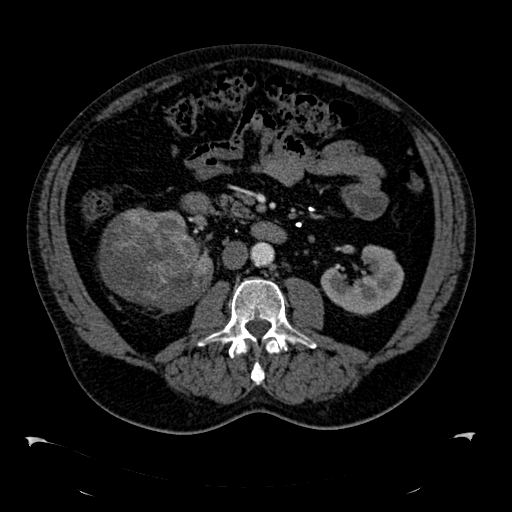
Picture 1: Axial slice of a contrast-enhanced CT, soft-tissue window (W 450, L 110), mean of 3 thin slices. 441 mm wide.
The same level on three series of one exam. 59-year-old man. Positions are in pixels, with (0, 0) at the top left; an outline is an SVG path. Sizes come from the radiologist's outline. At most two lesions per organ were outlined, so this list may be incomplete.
[{"finding": "tumor in the right kidney", "details": "101 × 85 mm, averaging 45 HU", "outline": "M131 209L150 213L170 211L183 217L185 232L194 241L198 254L205 255L212 265L210 280L198 299L187 306L169 308L132 300L107 286L98 268L99 246L105 228L120 213Z"}]
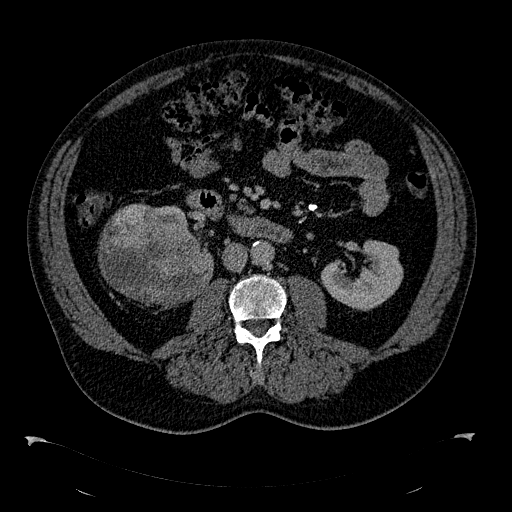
Picture 2: Axial slice of a contrast-enhanced CT, soft-tissue window (W 450, L 110). 441 mm wide.
[{"finding": "tumor in the right kidney", "details": "102 mm in long axis, about 55 HU", "outline": "M133 204L183 218L197 242L212 256V271L207 284L196 296L171 306L145 302L116 290L104 279L97 257L99 240L108 219L125 206Z"}]
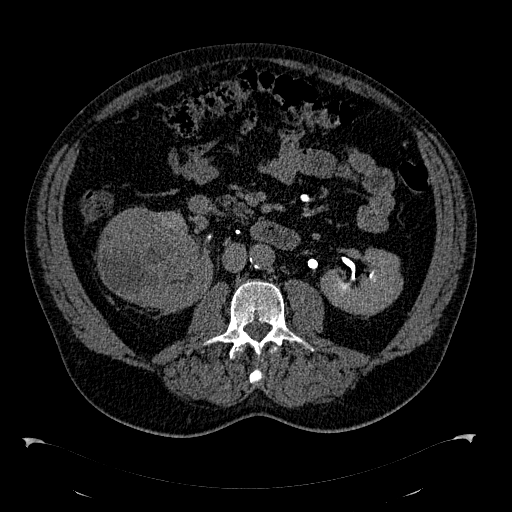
Picture 3: Delayed-phase CT, axial slice, soft-tissue window (W 450, L 110). 438 mm wide.
[{"finding": "tumor in the right kidney", "details": "103 × 86 mm, averaging 45 HU", "outline": "M130 209H144L158 213L171 211L179 215L193 242L203 248L211 259L213 272L205 293L191 305L174 311L136 304L114 295L102 283L96 264V250L100 235L112 216Z"}]
The tumor in the right kidney measures 45 HU on picture 1, 55 HU on picture 2 and 45 HU on picture 3 (delayed phase).
Pathology of the tumor in the right kidney: renal cell carcinoma of the clear cell type.